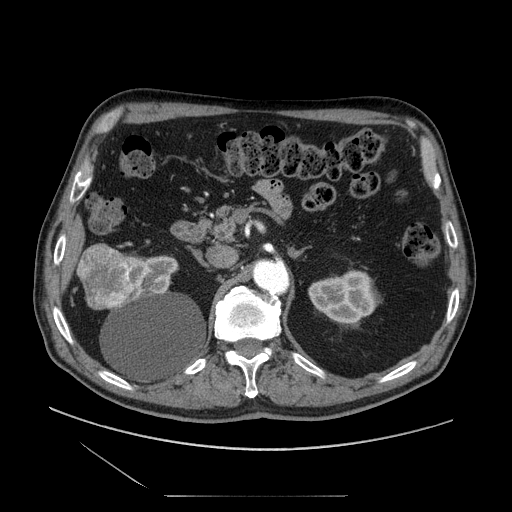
Picture 1: Axial slice of a contrast-enhanced CT (arterial phase), soft-tissue window (W 400, L 50).
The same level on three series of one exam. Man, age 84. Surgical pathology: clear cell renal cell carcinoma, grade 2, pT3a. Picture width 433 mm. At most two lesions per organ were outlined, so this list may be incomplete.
The picture shows a mass in the right kidney, 57 mm in long axis, mean 75 HU.
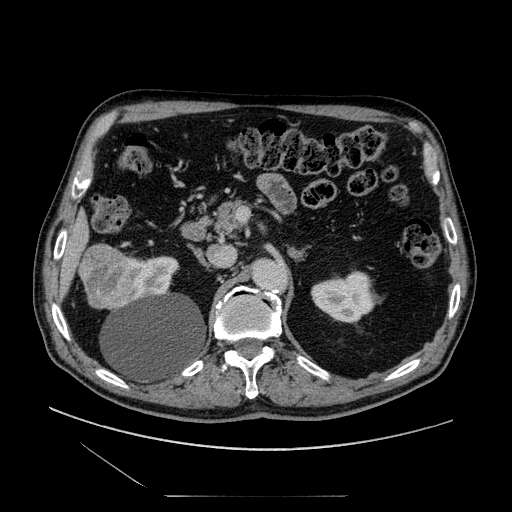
Picture 2: Venous-phase CT, axial slice, soft-tissue window (W 350, L 50).
A mass in the right kidney is seen (56 × 46 mm, mean 70 HU). The picture shows a lesion in the left adrenal gland, 10 mm in long axis, mean 25 HU.
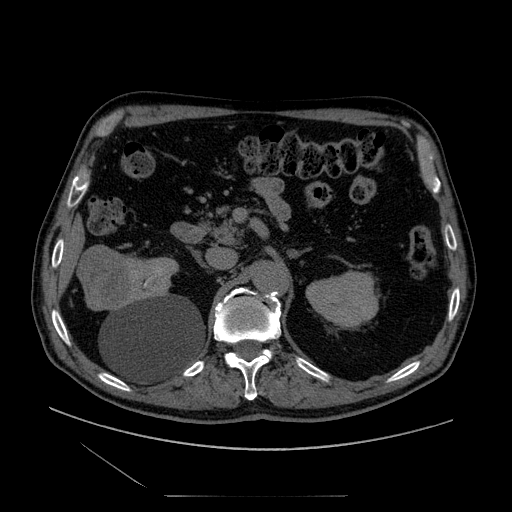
Picture 3: Axial slice of a delayed-phase CT, soft-tissue window (W 450, L 110).
A mass in the right kidney is seen (56 × 44 mm, about 55 HU).
Mean attenuation of the mass in the right kidney: 75 HU on picture 1 (arterial phase), 70 HU on picture 2 (venous phase) and 55 HU on picture 3 (delayed phase).